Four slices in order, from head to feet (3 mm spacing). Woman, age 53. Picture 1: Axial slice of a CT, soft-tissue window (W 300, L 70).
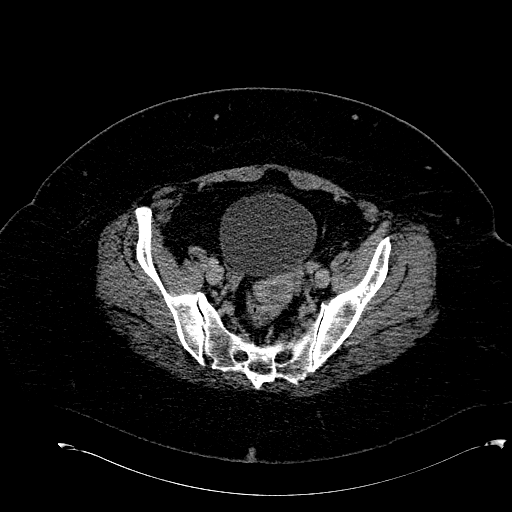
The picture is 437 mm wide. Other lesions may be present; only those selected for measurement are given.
- Outlined region in the uterus: 2.8 cm in long axis, about 50 HU
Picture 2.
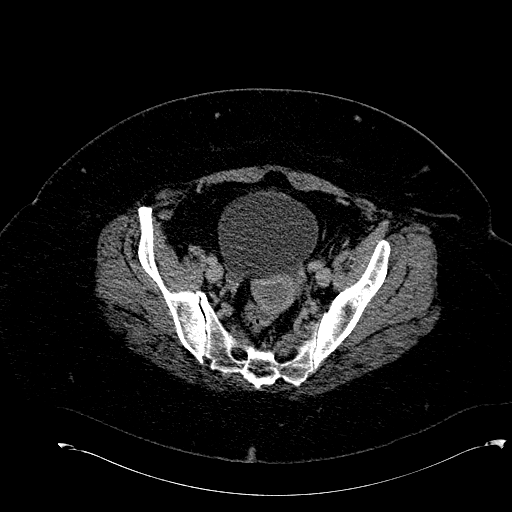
- Outlined region in the uterus: 3.1 × 2.5 cm, mean 45 HU
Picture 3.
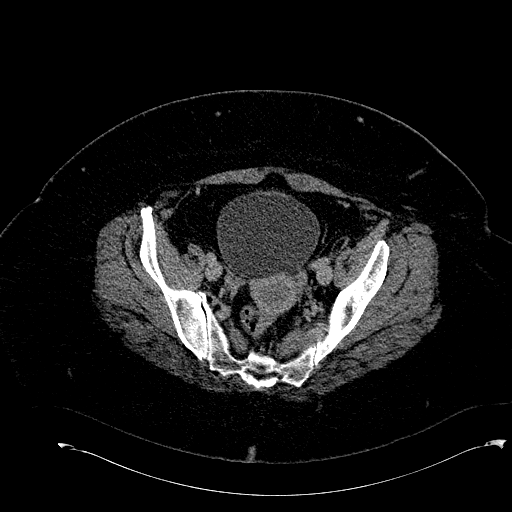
- Outlined region in the uterus: 3.2 cm in long axis, averaging 45 HU
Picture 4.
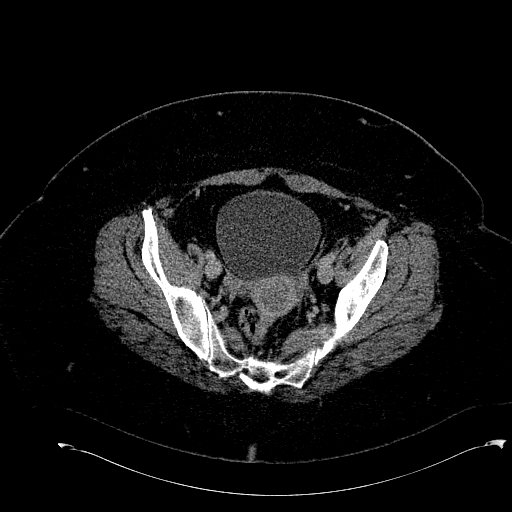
- Outlined region in the uterus: 3.1 × 2.6 cm, averaging 45 HU
Pathology of the tumor in the uterus: endometrioid endometrial carcinoma.